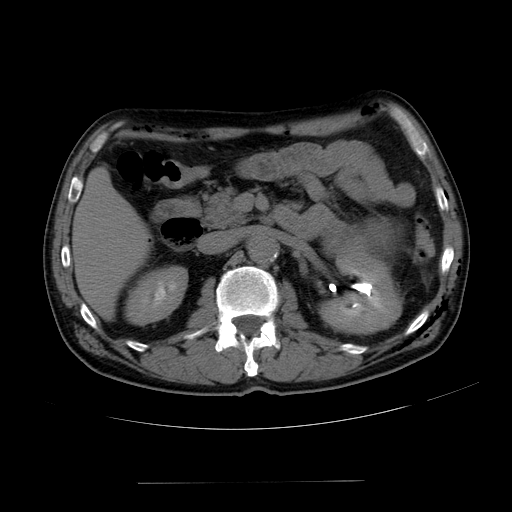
Picture 1: Axial slice of a contrast-enhanced CT, soft-tissue window (W 400, L 90).
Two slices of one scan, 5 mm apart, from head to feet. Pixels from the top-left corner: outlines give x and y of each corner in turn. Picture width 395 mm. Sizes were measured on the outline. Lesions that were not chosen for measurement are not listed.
Selected for measurement:
- Outer part of the left renal mass: 67 × 33 mm; <outline>376 217 389 217 400 221 404 227 405 242 392 256 355 253 328 257 322 252 321 240 324 233 334 227</outline>
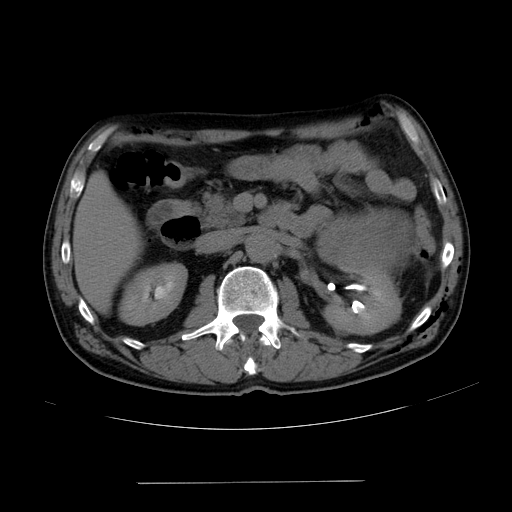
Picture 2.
- Left renal mass: 78 × 50 mm, averaging 40 HU; <outline>391 207 405 212 413 224 414 246 411 256 404 265 393 269 380 270 332 264 320 259 316 250 317 237 322 226 330 220 349 212</outline>